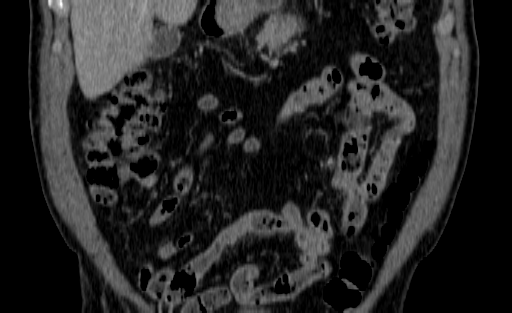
Coronal reformat of a CT, soft-tissue window (W 450, L 110).
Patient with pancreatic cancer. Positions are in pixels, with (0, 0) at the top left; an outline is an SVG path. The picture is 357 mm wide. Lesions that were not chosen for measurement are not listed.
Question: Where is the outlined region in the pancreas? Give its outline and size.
Answer: Outline M284 14L294 15L300 21L302 30L298 32L285 42H275L272 36V30L277 24L271 17H280Z, 24 × 21 mm, about 70 HU.